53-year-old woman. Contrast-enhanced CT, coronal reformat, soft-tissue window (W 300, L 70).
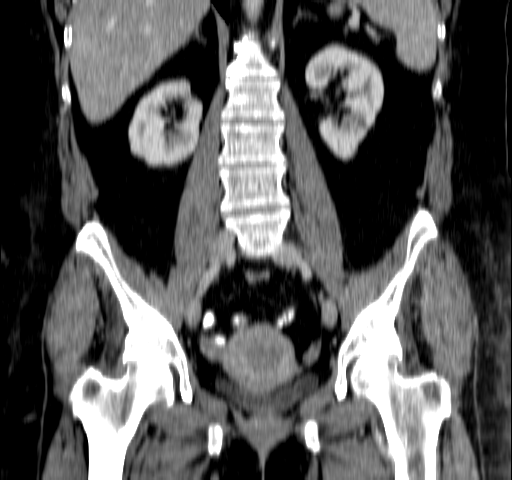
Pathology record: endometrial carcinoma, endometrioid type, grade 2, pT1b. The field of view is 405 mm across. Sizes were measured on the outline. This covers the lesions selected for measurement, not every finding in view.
FINDINGS: The picture shows a tumor in the uterus, 38 mm in long axis.